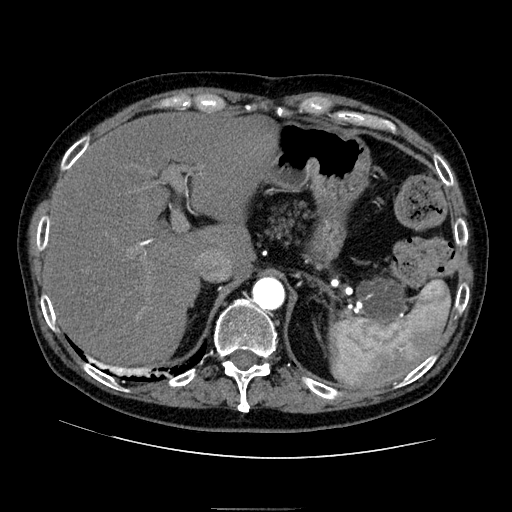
Picture 1: Arterial-phase CT, axial slice, soft-tissue window (W 360, L 60).
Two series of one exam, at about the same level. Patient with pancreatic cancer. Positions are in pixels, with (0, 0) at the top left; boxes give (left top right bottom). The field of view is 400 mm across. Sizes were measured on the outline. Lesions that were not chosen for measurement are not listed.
Measured lesion: A pancreatic mass is seen (4.0 × 3.6 cm, mean 20 HU); box (357 277 404 322).
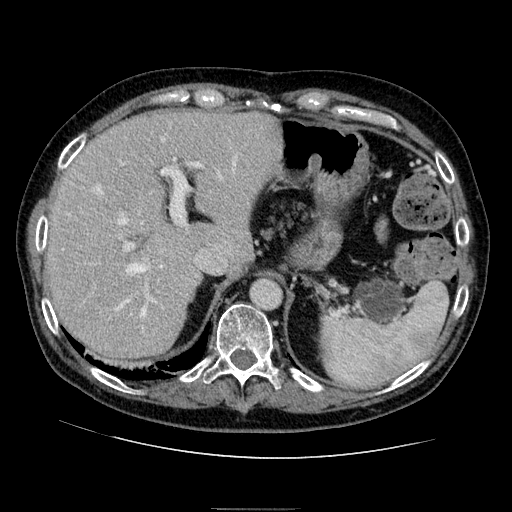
Picture 2: Contrast-enhanced CT (venous phase), axial slice, soft-tissue window (W 360, L 60).
Pancreatic mass: 4.2 × 3.5 cm, averaging 20 HU; box (354 277 403 324).
Mean attenuation of the pancreatic mass: 20 HU on picture 1 (arterial phase) and 20 HU on picture 2 (venous phase).